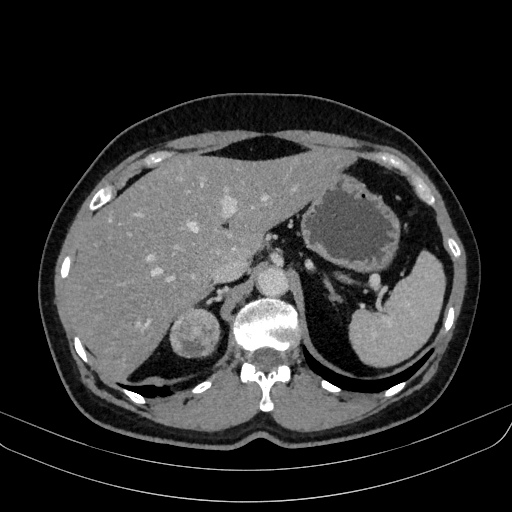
Picture 1: Venous-phase CT, axial slice, soft-tissue window (W 350, L 50).
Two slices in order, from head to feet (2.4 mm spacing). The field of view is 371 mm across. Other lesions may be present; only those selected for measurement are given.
A mass in the right kidney is seen (3.9 × 3.5 cm, about 65 HU).
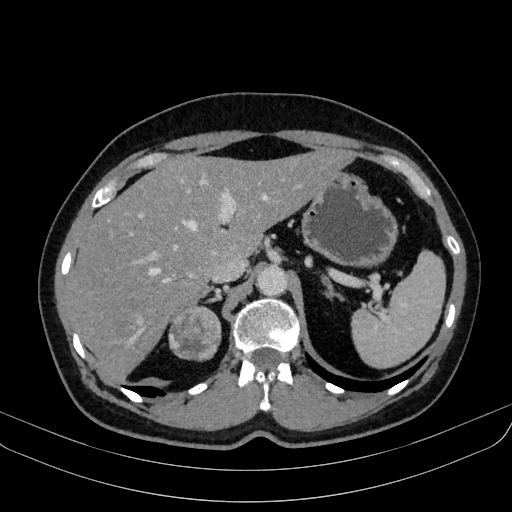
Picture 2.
The picture shows a mass in the right kidney, 4.1 cm in long axis, averaging 60 HU.
The mass in the right kidney proved to be renal cell carcinoma of the clear cell type.